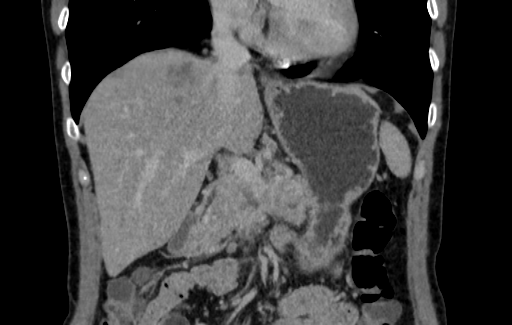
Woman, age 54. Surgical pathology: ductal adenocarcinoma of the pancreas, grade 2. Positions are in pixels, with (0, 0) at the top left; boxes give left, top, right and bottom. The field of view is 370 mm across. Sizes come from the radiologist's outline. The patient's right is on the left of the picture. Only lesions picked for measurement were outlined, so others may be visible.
| Finding | Details | Position |
|---|---|---|
| Mass in the liver | 27 mm in long axis | <box>165 59 196 92</box> |
| Pancreatic head mass | 23 × 15 mm | <box>238 192 268 211</box> |
Contrast-enhanced CT, coronal reformat, soft-tissue window (W 400, L 90).